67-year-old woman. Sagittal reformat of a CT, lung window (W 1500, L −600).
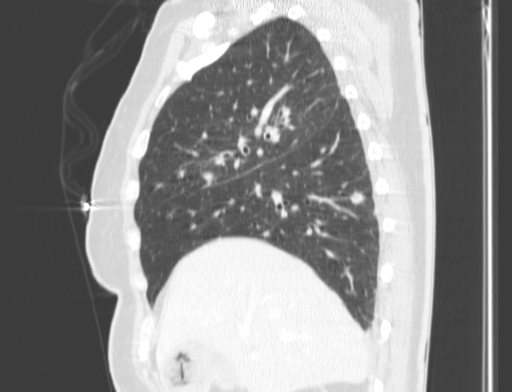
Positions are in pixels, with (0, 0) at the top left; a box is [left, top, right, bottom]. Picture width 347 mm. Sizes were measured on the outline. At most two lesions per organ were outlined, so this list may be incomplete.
Selected for measurement:
- Lesion in the right lung: 0.9 × 0.8 cm; box [350, 193, 363, 204]